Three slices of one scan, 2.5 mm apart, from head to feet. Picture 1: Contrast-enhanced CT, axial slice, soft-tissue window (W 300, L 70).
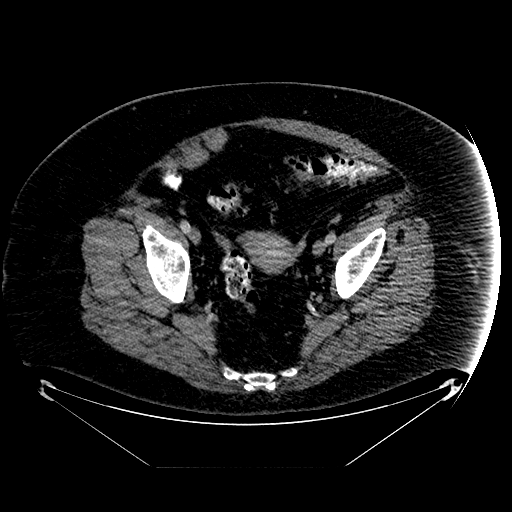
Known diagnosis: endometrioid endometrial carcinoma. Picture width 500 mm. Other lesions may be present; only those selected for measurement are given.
FINDINGS: The picture shows the outer part of the uterine tumor, 2.2 cm in long axis.
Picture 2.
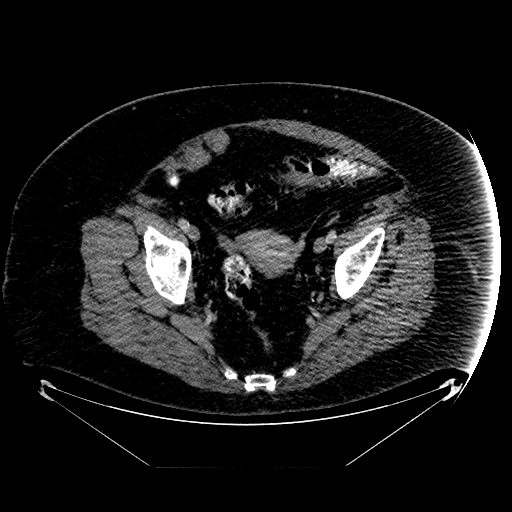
FINDINGS: Edge of the uterine tumor: 2.4 cm in long axis.
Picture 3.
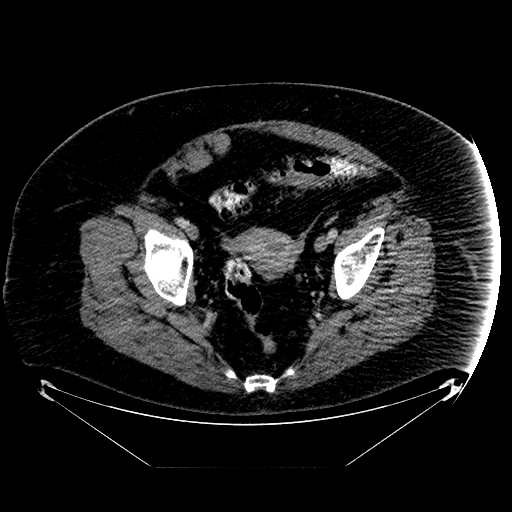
FINDINGS: A uterine tumor is seen (3.1 × 2.2 cm, averaging 70 HU).